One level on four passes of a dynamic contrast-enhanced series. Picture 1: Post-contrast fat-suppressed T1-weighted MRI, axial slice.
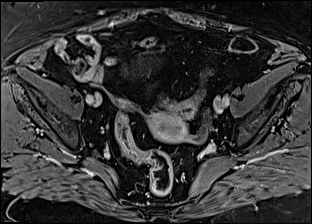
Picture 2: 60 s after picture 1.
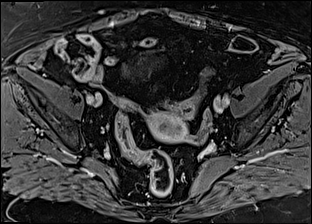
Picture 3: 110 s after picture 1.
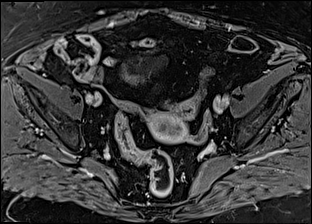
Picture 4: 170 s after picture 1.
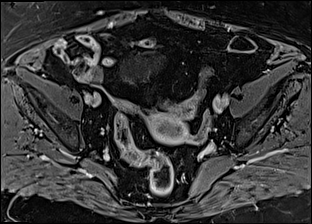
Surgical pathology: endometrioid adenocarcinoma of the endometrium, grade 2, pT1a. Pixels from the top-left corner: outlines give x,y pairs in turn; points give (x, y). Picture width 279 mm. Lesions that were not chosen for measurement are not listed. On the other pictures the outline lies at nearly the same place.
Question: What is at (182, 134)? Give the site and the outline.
Answer: Tumor-bearing uterus, 40 × 28 mm; outline (157,112,166,112,174,115,189,128,190,134,188,140,177,145,170,145,158,141,152,136,148,127,149,116).